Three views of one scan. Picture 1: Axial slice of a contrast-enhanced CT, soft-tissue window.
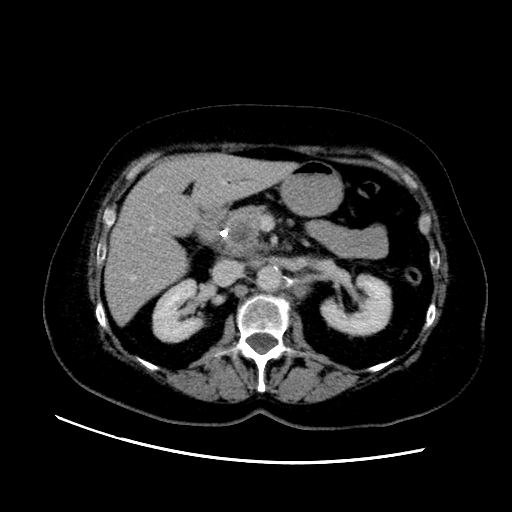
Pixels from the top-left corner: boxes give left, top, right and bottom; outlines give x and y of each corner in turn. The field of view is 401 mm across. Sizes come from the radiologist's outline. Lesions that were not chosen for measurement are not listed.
Measured lesions:
- Pancreatic lesion: 2.8 cm in long axis; <outline>238 216 252 217 257 227 256 240 251 246 245 248 232 246 228 240 228 230 230 222 234 217</outline>
- Outer part of the para-aortic lymph node (no. 1): 1.1 cm in short axis; <outline>256 253 262 255 264 261 261 266 255 267 248 262 248 255</outline>
- Outer part of the para-aortic lymph node (no. 2): 1.1 × 0.7 cm; <box>299 281 310 291</box>
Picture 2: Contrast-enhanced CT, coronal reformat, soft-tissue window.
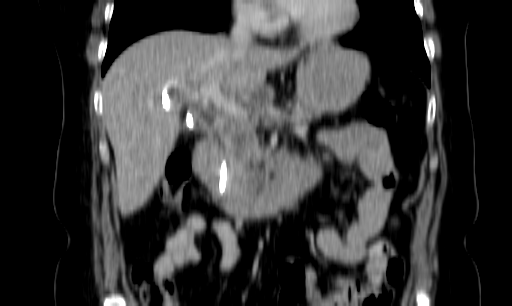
- Pancreatic lesion: 3.3 × 2.2 cm; <outline>234 122 240 122 252 127 256 138 248 155 241 163 235 163 232 159 228 140 229 127</outline>
- Outer part of the peripancreatic lymph node: 2.1 cm in short axis; <outline>259 84 267 84 272 89 273 105 270 106 258 106 255 109 249 105 246 96 250 89</outline>
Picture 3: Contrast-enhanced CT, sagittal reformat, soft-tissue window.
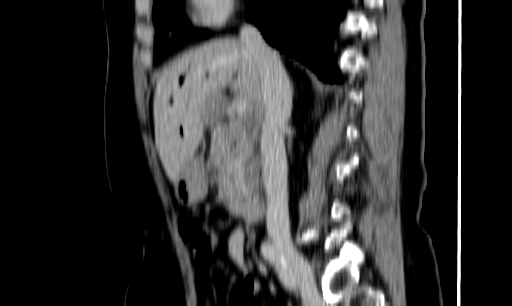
- Peripancreatic lymph node: 2.3 cm in short axis; <outline>211 92 219 92 226 97 229 109 221 121 207 129 205 128 204 123 199 116 201 103 204 96</outline>
- Pancreatic lesion: 3.7 × 2.1 cm; <outline>235 119 240 124 245 139 238 159 232 166 231 154 219 136 218 128</outline>
Over the whole scan the pancreatic lesion measures 2.8 × 2.5 cm across and 4.2 cm from top to bottom, about 11 mL.